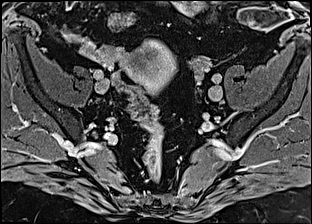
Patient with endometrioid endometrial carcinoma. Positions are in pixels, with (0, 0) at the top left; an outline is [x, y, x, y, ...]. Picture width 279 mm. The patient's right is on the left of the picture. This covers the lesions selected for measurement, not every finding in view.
- Uterus: 5.8 cm in long axis; outline [146, 38, 160, 40, 174, 53, 178, 62, 174, 77, 160, 94, 154, 96, 148, 94, 119, 66, 118, 46, 131, 52]
Post-contrast fat-suppressed T1-weighted MRI, axial slice.